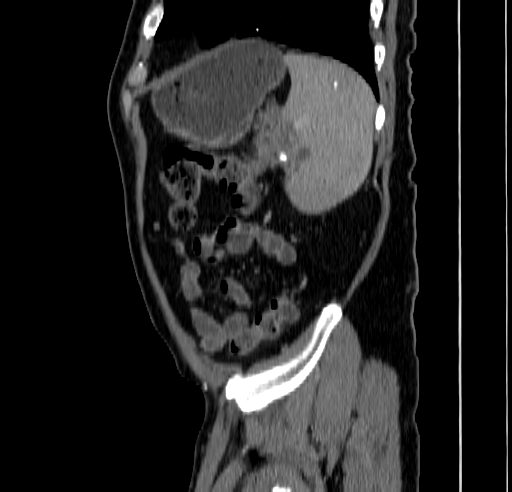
Sagittal reformat of a contrast-enhanced CT (venous phase), soft-tissue window (W 400, L 90).
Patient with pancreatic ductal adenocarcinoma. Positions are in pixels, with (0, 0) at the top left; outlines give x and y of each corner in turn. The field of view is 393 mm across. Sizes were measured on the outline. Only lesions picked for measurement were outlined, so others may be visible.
[{"finding": "tumor in the tail of the pancreas", "details": "55 × 35 mm, averaging 60 HU", "outline": "<outline>269 98 275 98 283 116 295 125 296 143 308 150 298 163 262 163 253 154 258 150 255 142 260 131 259 114</outline>"}]